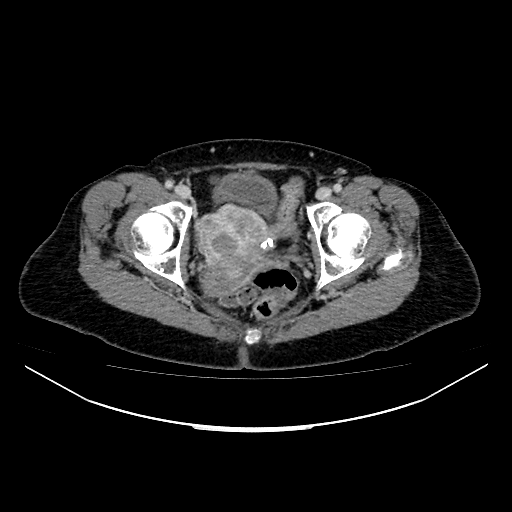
Axial slice of a contrast-enhanced CT (venous phase), soft-tissue window, mean of 3 thin slices.
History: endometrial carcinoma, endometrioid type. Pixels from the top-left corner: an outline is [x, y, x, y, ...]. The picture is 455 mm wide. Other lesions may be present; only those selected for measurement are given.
The uterus (wall and tumor together) is seen (65 mm in long axis); outline [227, 203, 249, 209, 264, 219, 268, 229, 266, 239, 244, 257, 210, 265, 199, 249, 196, 223, 203, 215, 214, 213].